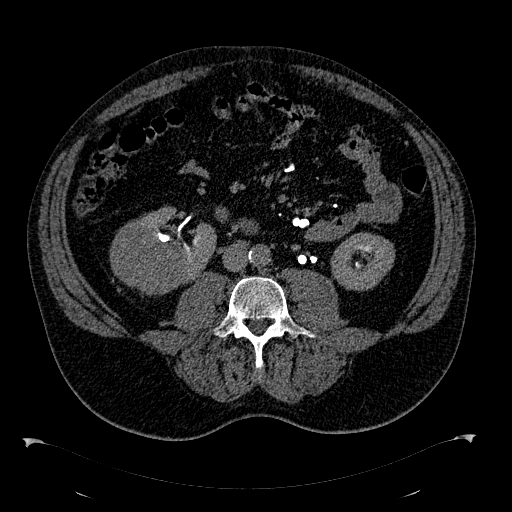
Contrast-enhanced CT (delayed phase), axial slice, soft-tissue window (W 450, L 110).
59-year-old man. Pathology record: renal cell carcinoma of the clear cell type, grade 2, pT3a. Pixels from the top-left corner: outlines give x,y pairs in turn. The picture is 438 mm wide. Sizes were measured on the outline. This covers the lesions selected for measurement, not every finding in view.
[{"finding": "mass in the right kidney", "details": "7.4 × 5.7 cm, about 55 HU", "outline": "(138,220,144,220,154,224,157,236,160,241,178,245,184,250,191,267,189,279,178,287,162,293,144,293,121,282,113,270,111,261,111,246,116,233,122,225)"}]